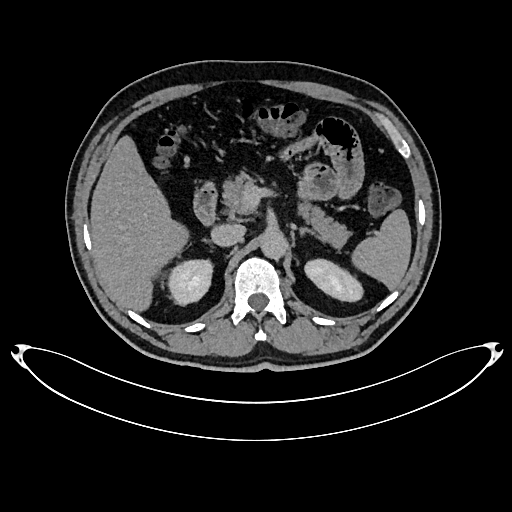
Picture 1: Axial slice of a delayed-phase CT, soft-tissue window (W 350, L 50).
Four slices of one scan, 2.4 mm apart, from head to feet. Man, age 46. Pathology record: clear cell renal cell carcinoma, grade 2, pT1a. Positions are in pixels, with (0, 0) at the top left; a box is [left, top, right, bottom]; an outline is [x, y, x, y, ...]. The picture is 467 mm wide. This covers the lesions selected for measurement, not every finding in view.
[{"finding": "outer part of the tumor in the right kidney", "details": "0.7 cm in long axis", "box": "[153, 272, 159, 278]"}]
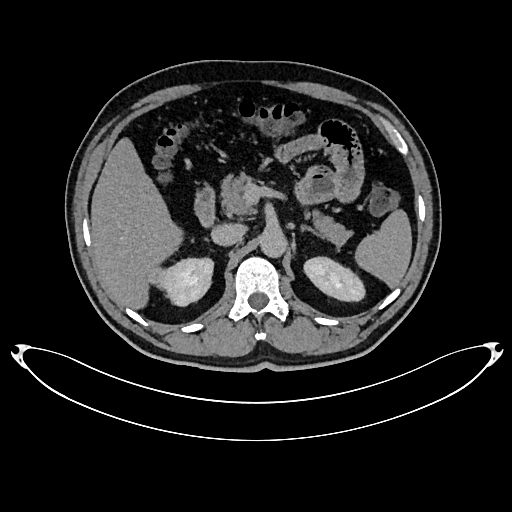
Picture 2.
[{"finding": "outer part of the tumor in the right kidney", "details": "1.6 × 1.3 cm", "outline": "[159, 268, 163, 271, 163, 278, 161, 281, 153, 283, 149, 280, 149, 273, 152, 270]"}]
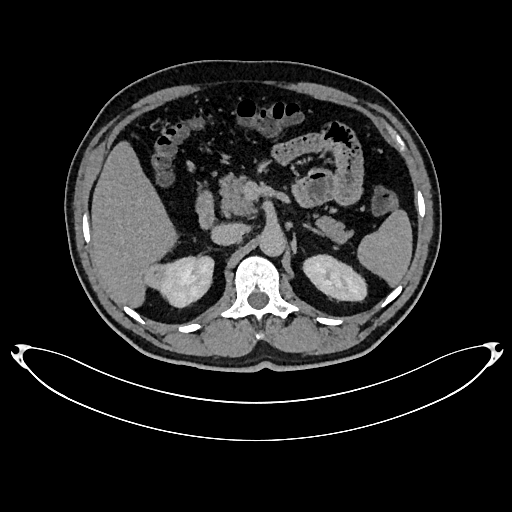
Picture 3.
[{"finding": "tumor in the right kidney", "details": "2.1 cm in long axis", "outline": "[152, 266, 161, 266, 165, 270, 165, 279, 161, 284, 153, 286, 146, 281, 146, 272]"}]
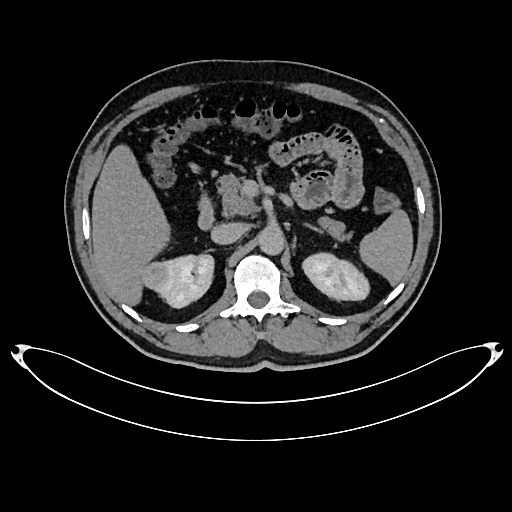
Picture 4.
[{"finding": "tumor in the right kidney", "details": "2.6 × 2.4 cm", "outline": "[152, 263, 160, 263, 165, 265, 167, 269, 168, 277, 167, 280, 163, 286, 154, 289, 144, 284, 142, 278, 142, 273, 144, 267, 147, 265]"}]